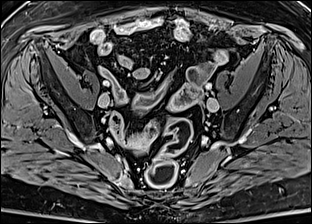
Post-contrast fat-suppressed T1-weighted MRI, axial slice.
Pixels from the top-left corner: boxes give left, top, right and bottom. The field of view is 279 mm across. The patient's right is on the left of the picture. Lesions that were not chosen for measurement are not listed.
[{"finding": "edge of the uterus", "details": "22 mm in long axis", "box": "<box>127 132 149 155</box>"}]